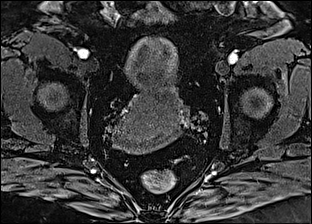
Picture 1: Axial slice of a post-contrast fat-suppressed T1-weighted MRI.
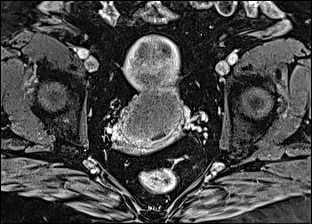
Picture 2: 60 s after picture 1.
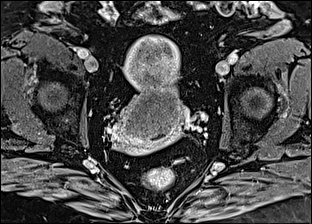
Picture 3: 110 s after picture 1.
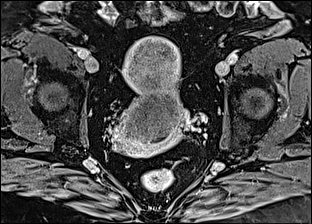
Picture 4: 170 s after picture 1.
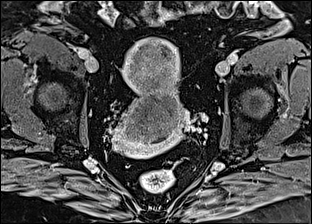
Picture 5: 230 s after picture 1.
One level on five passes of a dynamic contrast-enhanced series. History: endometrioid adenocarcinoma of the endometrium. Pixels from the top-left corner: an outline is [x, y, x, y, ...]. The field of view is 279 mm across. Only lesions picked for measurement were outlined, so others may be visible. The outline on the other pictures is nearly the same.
The uterus (wall and tumor together) is seen (111 × 60 mm); outline [150, 37, 164, 39, 177, 47, 179, 54, 178, 97, 188, 110, 190, 119, 186, 135, 172, 148, 154, 156, 123, 156, 113, 149, 114, 130, 122, 114, 138, 97, 122, 76, 124, 56, 138, 40].
Signal of the uterus (wall and tumor together), relative to picture 1: 1.5× on picture 2, 1.6× on picture 3, 1.5× on picture 4 and 1.5× on picture 5.